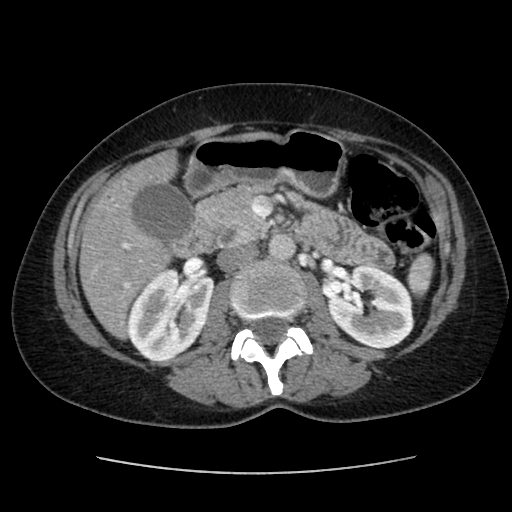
Picture 1: Contrast-enhanced CT, axial slice, soft-tissue window (W 400, L 50).
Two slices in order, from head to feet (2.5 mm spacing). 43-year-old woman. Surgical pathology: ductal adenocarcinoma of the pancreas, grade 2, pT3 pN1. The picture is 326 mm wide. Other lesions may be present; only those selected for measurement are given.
- Outer part of the tumor in the head of the pancreas: 11 × 8 mm
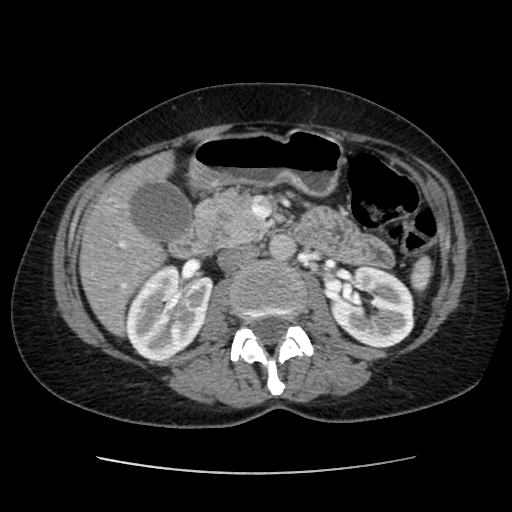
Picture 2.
- Tumor in the head of the pancreas: 18 × 13 mm, about 80 HU